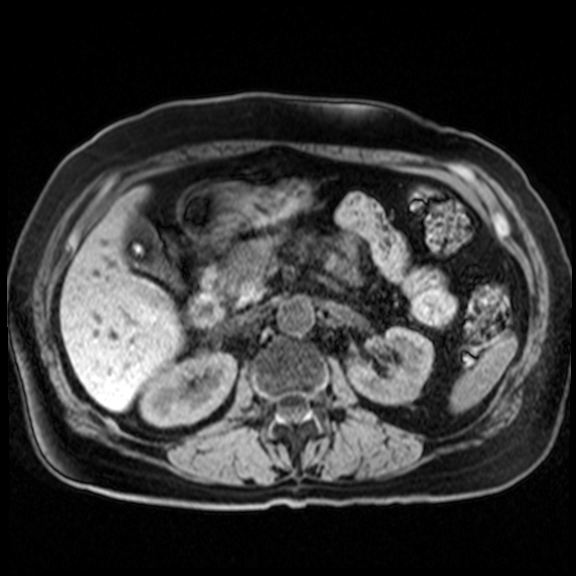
Picture 1: Axial slice of a fat-suppressed T1-weighted MRI. 340 mm wide.
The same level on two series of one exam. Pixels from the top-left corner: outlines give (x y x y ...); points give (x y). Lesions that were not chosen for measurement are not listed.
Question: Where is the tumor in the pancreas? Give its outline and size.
Answer: Outline (241 245 249 245 268 255 269 260 261 272 242 282 237 290 227 292 220 289 218 281 220 268 234 249), 3.5 × 2.0 cm.
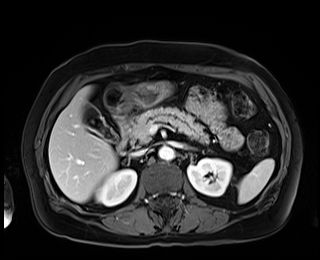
Picture 2: Axial slice of a post-contrast fat-suppressed T1-weighted MRI. 380 mm wide.
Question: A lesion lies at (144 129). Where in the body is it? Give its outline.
Answer: Tumor in the pancreas, 2.6 × 1.7 cm; outline (141 116 145 116 146 121 151 124 149 128 148 133 141 131 136 135 134 134 134 131 139 118).